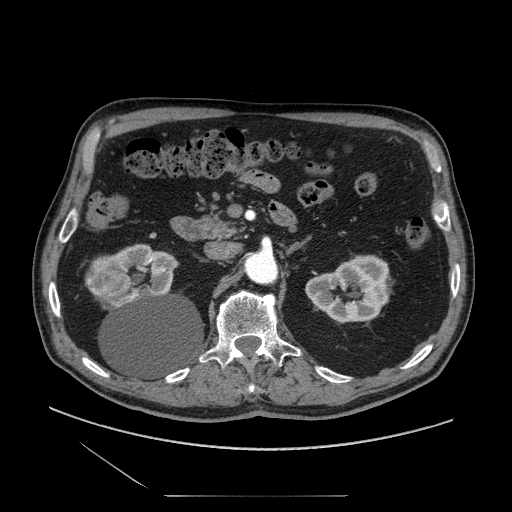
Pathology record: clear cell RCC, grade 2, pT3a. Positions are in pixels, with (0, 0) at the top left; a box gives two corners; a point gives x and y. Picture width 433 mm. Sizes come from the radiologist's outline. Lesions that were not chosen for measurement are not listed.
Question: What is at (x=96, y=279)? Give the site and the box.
Answer: Right renal mass, 40 × 36 mm, about 75 HU; box x1=84 y1=256 x2=130 y2=301.
Axial slice of a contrast-enhanced CT (arterial phase), soft-tissue window (W 400, L 50).